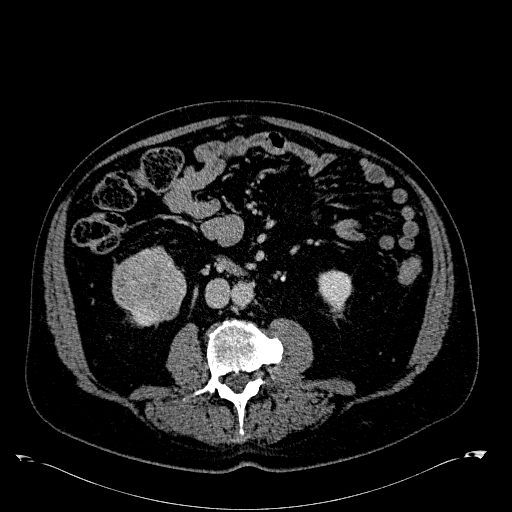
Picture 1: Axial slice of a contrast-enhanced CT (delayed phase), soft-tissue window (W 300, L 70).
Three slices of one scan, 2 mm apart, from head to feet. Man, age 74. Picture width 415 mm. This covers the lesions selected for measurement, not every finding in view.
FINDINGS: Right renal mass: 6.4 × 5.8 cm, about 85 HU.
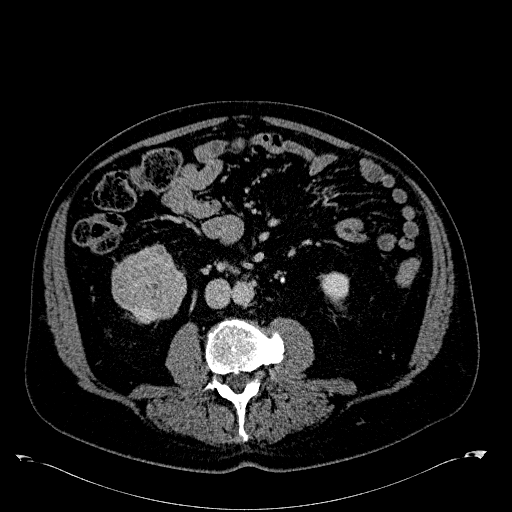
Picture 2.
FINDINGS: Right renal mass: 6.3 × 6.1 cm, about 85 HU.
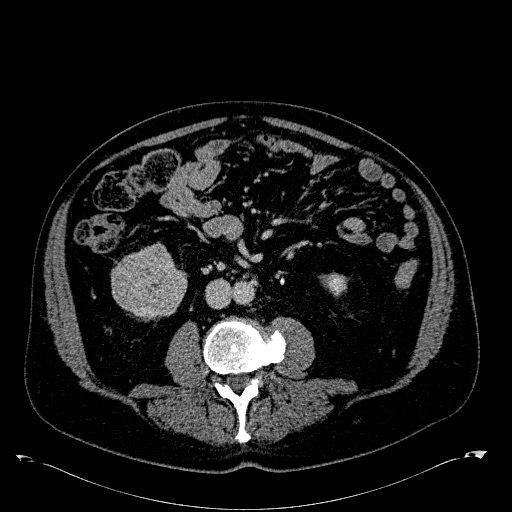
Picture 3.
FINDINGS: The picture shows a right renal mass, 6.3 × 5.9 cm, averaging 85 HU.
IMPRESSION: The right renal mass proved to be clear cell renal cell carcinoma.